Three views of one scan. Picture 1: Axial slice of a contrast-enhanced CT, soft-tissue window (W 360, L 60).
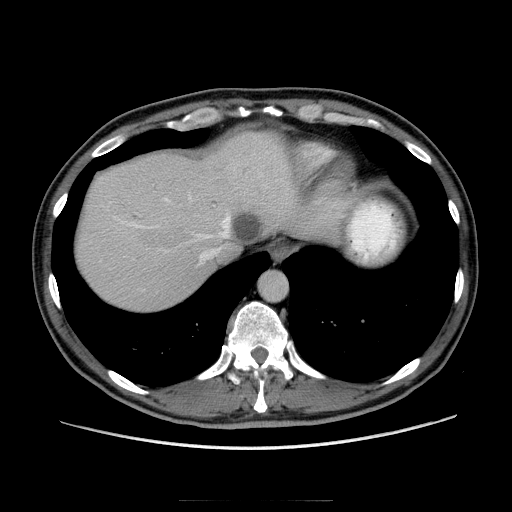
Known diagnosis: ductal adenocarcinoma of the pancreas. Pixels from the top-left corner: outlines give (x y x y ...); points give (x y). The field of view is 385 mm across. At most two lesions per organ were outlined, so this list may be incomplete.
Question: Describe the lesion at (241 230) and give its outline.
Answer: Hepatic lesion, 25 mm in long axis, about 15 HU; outline (241 211 254 212 258 214 261 221 261 234 257 240 252 242 241 242 236 240 232 234 232 219 236 213).
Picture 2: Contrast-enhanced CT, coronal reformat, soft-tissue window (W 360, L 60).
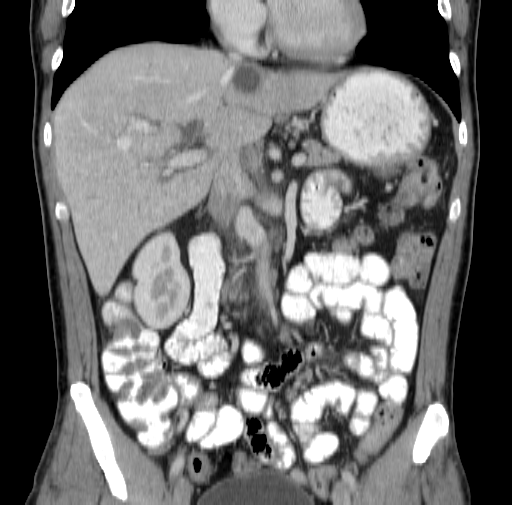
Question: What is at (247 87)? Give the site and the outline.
Answer: Hepatic lesion, 27 mm in long axis, mean 20 HU; outline (238 63 250 63 257 67 261 74 262 81 261 85 253 95 244 95 238 92 234 88 231 77 234 67).
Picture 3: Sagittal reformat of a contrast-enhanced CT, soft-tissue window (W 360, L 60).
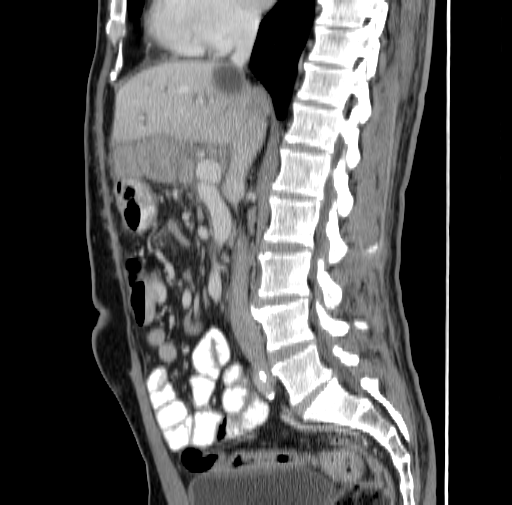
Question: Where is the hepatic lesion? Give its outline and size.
Answer: Outline (231 63 237 67 242 74 243 81 240 92 233 95 224 95 214 88 211 79 211 71 214 64), 29 mm in long axis, about 20 HU.
Whole hepatic lesion: 25 × 25 mm across and 25 mm from top to bottom; volume about 8.0 mL.